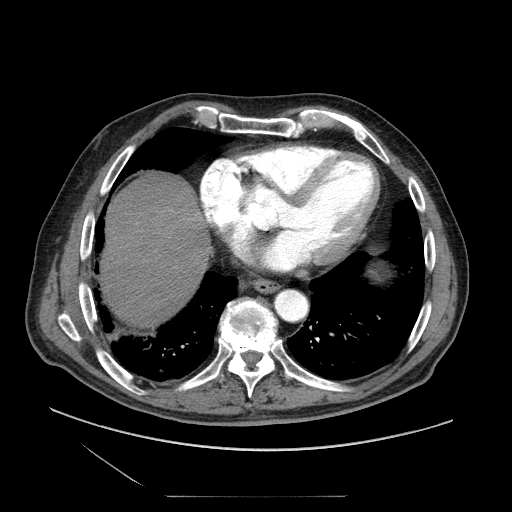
Picture 1: Contrast-enhanced CT (arterial phase), axial slice through the chest, soft-tissue window.
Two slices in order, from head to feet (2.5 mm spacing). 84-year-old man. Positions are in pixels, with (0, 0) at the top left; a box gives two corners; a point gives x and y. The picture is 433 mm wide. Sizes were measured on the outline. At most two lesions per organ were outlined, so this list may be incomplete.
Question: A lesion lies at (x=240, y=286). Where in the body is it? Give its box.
Answer: Mediastinal lymph node, 1.0 cm in short axis; box x1=238 y1=279 x2=249 y2=291.
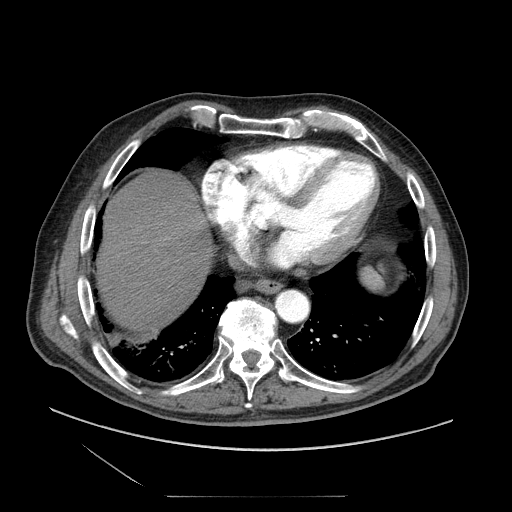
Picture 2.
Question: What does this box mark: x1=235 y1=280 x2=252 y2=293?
Answer: Mediastinal lymph node, 1.6 × 1.1 cm.